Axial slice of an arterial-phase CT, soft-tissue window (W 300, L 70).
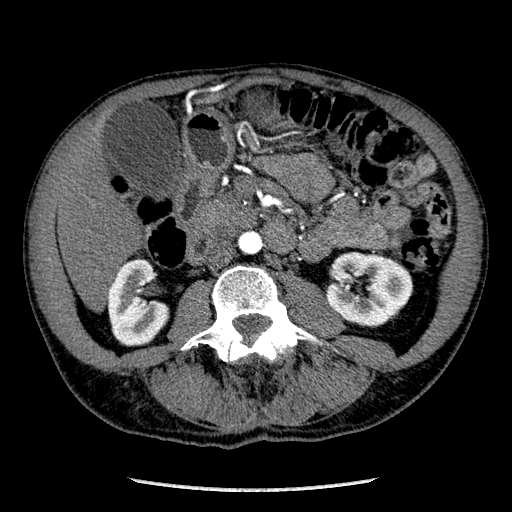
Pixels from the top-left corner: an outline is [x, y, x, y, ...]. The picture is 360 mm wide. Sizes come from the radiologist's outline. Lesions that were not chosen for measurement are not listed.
Mass in the head of the pancreas: 4.3 × 3.1 cm, mean 60 HU; outline [228, 192, 251, 204, 258, 216, 252, 226, 231, 236, 223, 236, 200, 225, 197, 211, 219, 193].
The mass in the head of the pancreas proved to be pancreatic ductal adenocarcinoma.